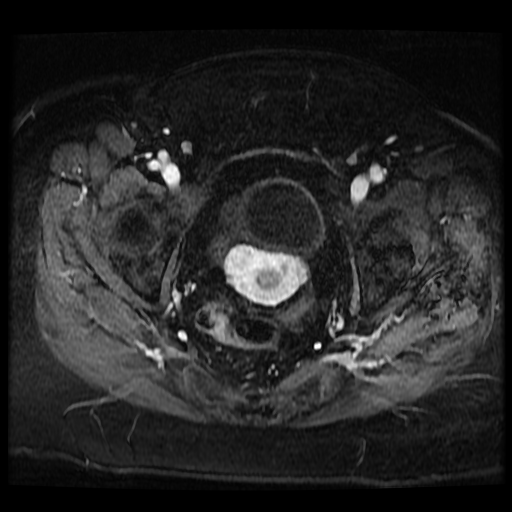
Picture 1: Oblique axial slice of a post-contrast fat-suppressed T1-weighted MRI.
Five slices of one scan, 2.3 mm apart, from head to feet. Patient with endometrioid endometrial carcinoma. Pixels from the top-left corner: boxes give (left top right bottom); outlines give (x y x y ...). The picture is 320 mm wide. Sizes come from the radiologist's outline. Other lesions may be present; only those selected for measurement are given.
Outlined region in the uterus: 23 × 18 mm; outline (237 245 245 245 256 251 257 256 256 264 255 267 249 270 239 273 230 273 226 272 224 268 224 263 230 250). Uterine tumor: 23 mm in long axis; outline (284 262 286 263 286 274 283 276 278 287 269 290 263 290 255 283 254 280 256 271 258 269 260 270 264 268 267 269 272 268 281 273 283 271 281 267 281 263).
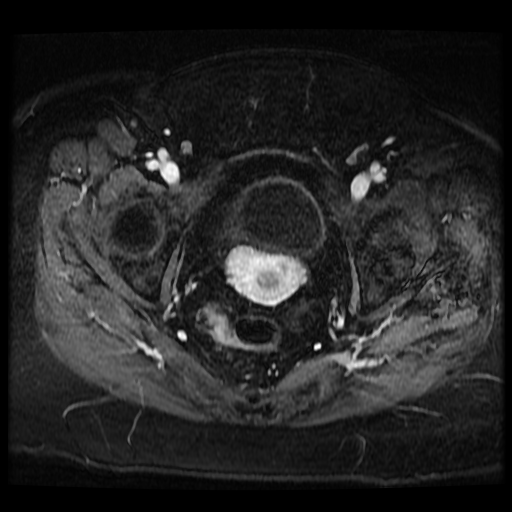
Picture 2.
The picture shows the outlined region in the uterus, 22 × 16 mm; outline (237 247 246 247 253 249 254 253 253 261 248 270 241 275 235 275 228 272 226 269 226 261 231 250). The picture shows a uterine tumor, 23 mm in long axis; outline (282 263 286 263 288 268 285 276 280 278 277 287 266 290 262 290 256 282 256 274 258 271 266 270 281 275 283 271 280 264).
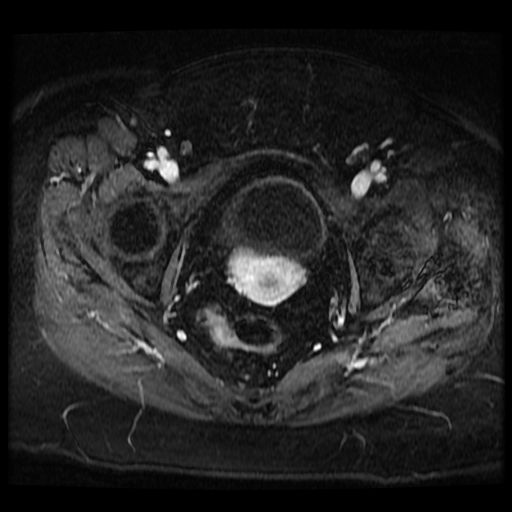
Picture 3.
The outlined region in the uterus is seen (19 × 13 mm); outline (244 249 251 250 252 252 252 259 248 269 245 273 239 275 232 274 230 271 230 264 232 257 235 253 239 250). The picture shows a uterine tumor, 13 × 11 mm; outline (267 273 271 273 277 279 278 284 277 286 266 289 258 284 258 280 262 279).
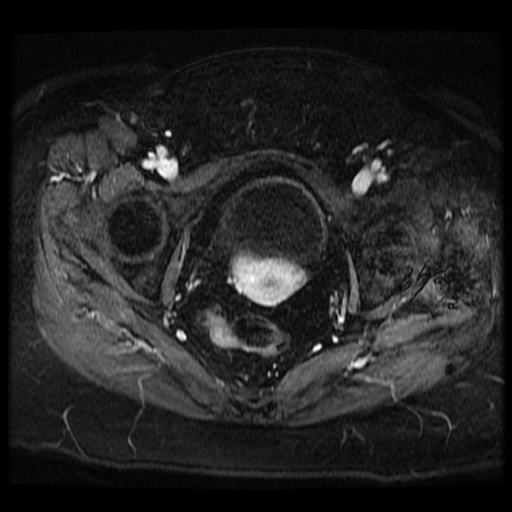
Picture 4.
Outlined region in the uterus: 15 mm in long axis; outline (249 256 252 258 252 267 249 274 239 275 234 272 233 262 235 257). Outer part of the uterine tumor: 10 × 6 mm; outline (268 279 277 279 278 284 276 286 266 288 262 285).
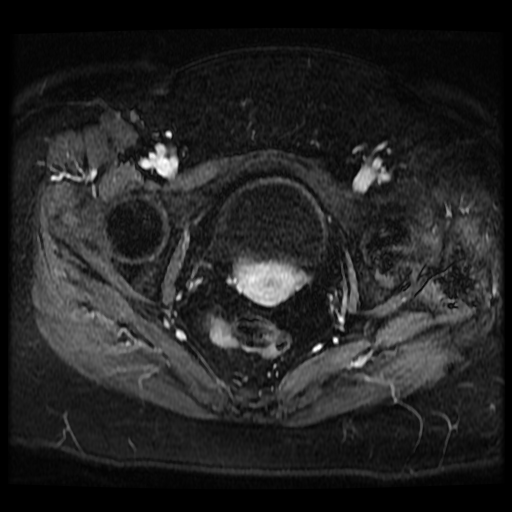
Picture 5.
The picture shows the edge of the outlined region in the uterus, 11 mm in long axis; outline (241 260 248 260 252 266 245 275 241 276 237 272 237 264). The outer part of the uterine tumor is seen (6 mm in long axis); box (267 279 274 287).